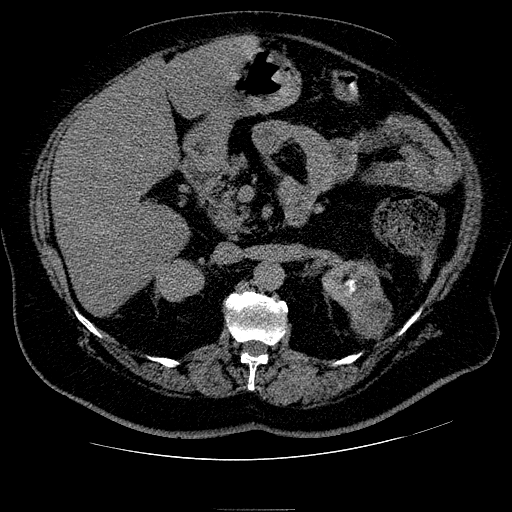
Axial slice of a delayed-phase CT, soft-tissue window (W 300, L 70).
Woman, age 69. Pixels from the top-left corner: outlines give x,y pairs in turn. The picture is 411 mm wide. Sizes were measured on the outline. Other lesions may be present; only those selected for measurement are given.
Tumor in the right kidney: 41 × 34 mm, about 60 HU; outline (182,260,196,265,203,274,204,282,198,292,180,301,172,301,158,291,154,277,155,270,163,262). A left renal mass is seen (59 × 33 mm, averaging 40 HU); outline (364,266,376,270,381,291,390,307,387,328,378,337,371,338,354,332,350,311,355,273).
Tissue diagnosis of the tumor in the right kidney: clear cell RCC.